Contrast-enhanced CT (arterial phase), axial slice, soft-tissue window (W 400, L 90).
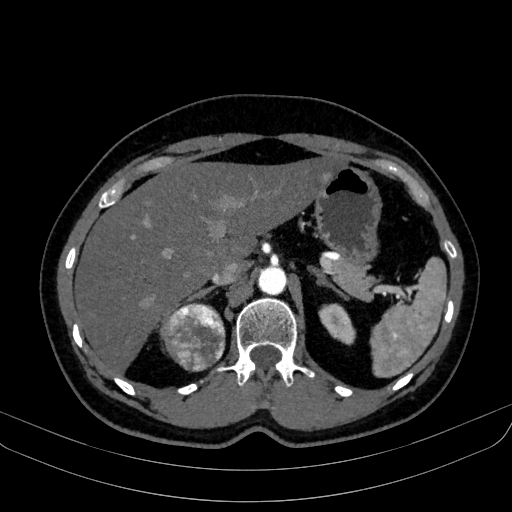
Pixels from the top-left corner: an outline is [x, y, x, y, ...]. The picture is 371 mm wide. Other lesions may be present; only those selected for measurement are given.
- Tumor in the right kidney: 5.1 cm in long axis, averaging 95 HU; outline [190, 303, 203, 303, 212, 306, 219, 315, 225, 332, 225, 342, 220, 358, 215, 364, 200, 371, 190, 371, 178, 365, 168, 353, 164, 342, 165, 328, 171, 315]
Tissue diagnosis of the tumor in the right kidney: clear cell renal cell carcinoma.